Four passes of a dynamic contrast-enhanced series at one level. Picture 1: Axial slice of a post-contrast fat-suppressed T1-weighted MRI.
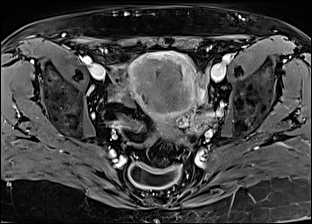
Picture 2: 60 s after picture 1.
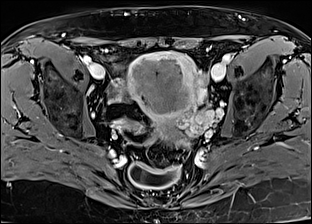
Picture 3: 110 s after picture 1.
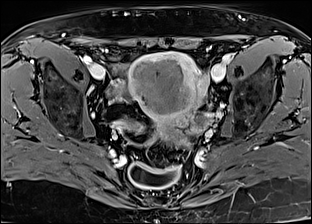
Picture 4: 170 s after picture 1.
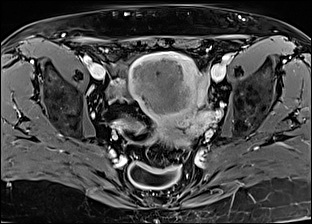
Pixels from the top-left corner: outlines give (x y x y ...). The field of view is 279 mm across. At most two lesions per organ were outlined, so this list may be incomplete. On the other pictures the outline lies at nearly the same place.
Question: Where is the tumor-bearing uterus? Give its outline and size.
Answer: Outline (173 51 194 61 197 69 195 101 190 111 170 122 160 122 146 115 130 95 128 68 143 55), 68 × 64 mm.
Tissue diagnosis of the tumor in the uterus: endometrioid endometrial carcinoma.